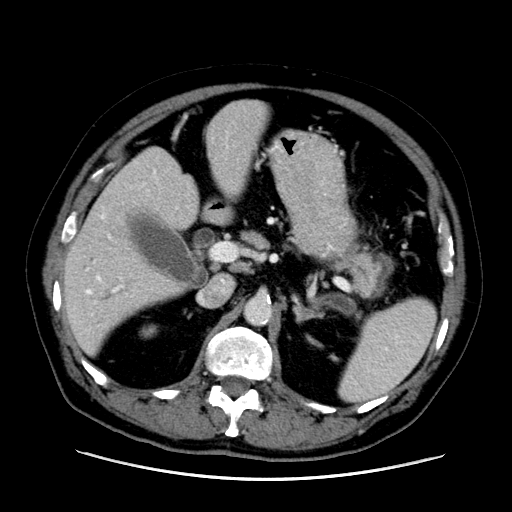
Picture 1: Axial slice of a CT, soft-tissue window (W 300, L 70).
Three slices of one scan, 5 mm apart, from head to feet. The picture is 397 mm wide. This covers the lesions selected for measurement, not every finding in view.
- Left adrenal lesion: 21 mm in long axis, about 80 HU
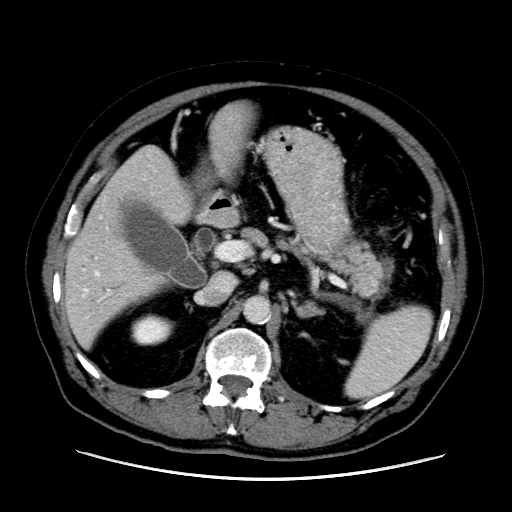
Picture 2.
- Left adrenal lesion: 19 mm in long axis, mean 75 HU
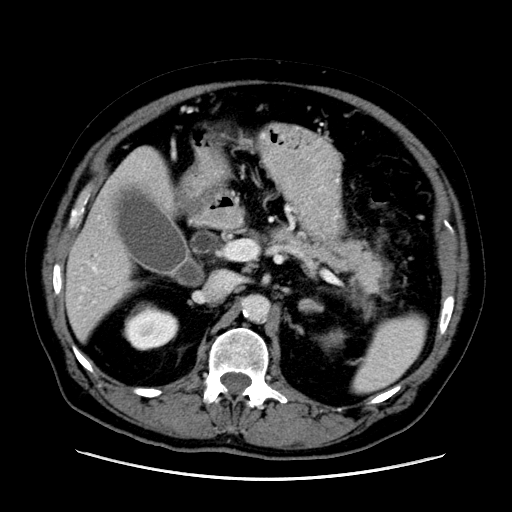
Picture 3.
- Left adrenal lesion: 19 × 10 mm, averaging 75 HU